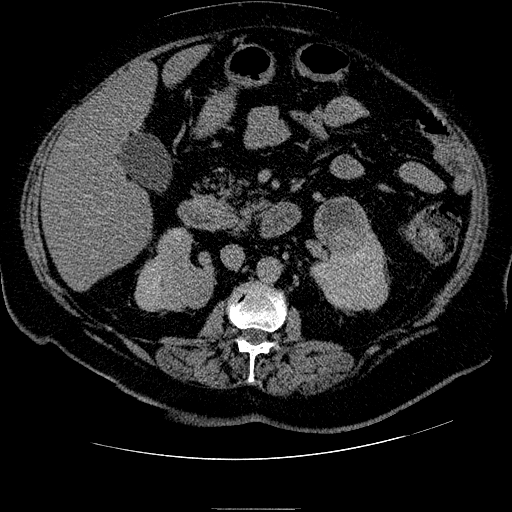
Picture 1: Contrast-enhanced CT (delayed phase), axial slice, soft-tissue window (W 300, L 70).
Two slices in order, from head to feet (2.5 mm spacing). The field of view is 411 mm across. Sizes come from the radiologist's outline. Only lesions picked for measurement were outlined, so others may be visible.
FINDINGS: The picture shows a tumor in the right kidney, 6.0 cm in long axis, mean 65 HU.
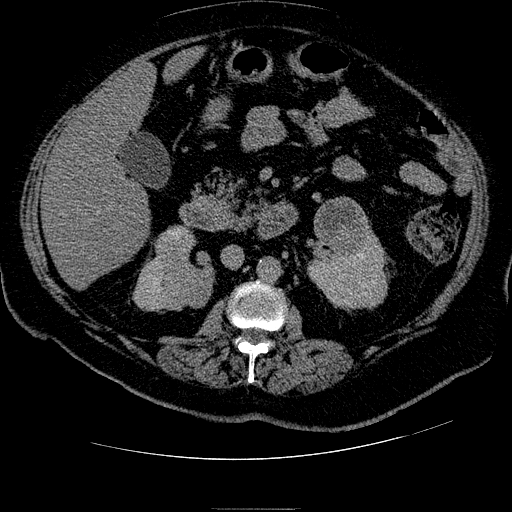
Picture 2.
FINDINGS: A tumor in the right kidney is seen (6.0 × 4.3 cm, about 65 HU).
IMPRESSION: The tumor in the right kidney proved to be clear cell RCC.